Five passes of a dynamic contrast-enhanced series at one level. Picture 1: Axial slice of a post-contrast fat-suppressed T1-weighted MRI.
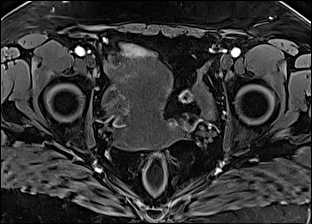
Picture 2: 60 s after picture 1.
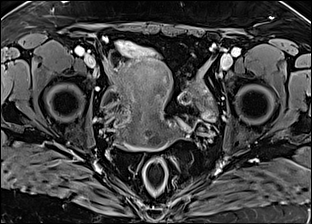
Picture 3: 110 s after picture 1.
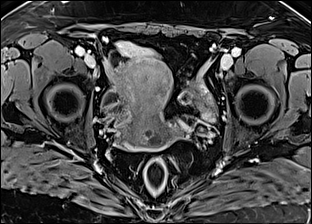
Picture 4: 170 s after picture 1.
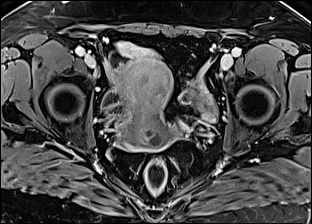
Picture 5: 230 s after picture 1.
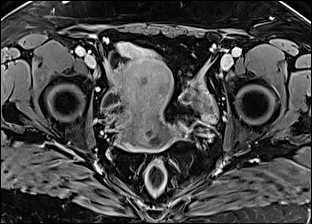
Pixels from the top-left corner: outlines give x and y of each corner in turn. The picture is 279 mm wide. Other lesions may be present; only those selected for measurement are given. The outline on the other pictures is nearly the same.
- Tumor-bearing uterus: 82 mm in long axis; <outline>146 59 164 64 171 73 172 88 162 114 165 122 171 128 172 138 160 148 138 149 122 139 122 133 132 115 122 97 120 79 130 63</outline>
Compared with picture 1, the tumor-bearing uterus has a signal of 1.6× on picture 2, 1.8× on picture 3, 1.8× on picture 4 and 1.9× on picture 5.
Pathology of the tumor in the uterus: endometrioid adenocarcinoma of the endometrium.